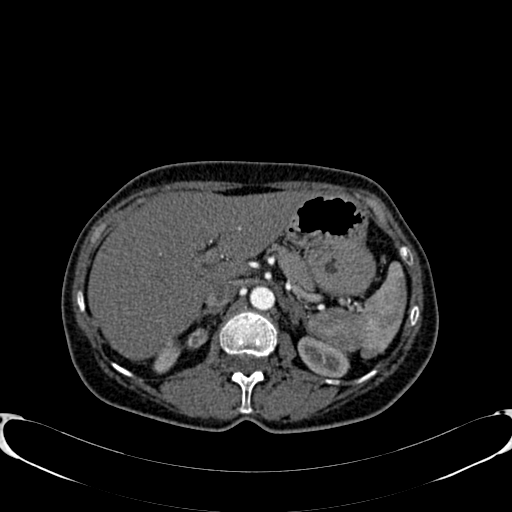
Picture 1: Contrast-enhanced CT (arterial phase), axial slice, soft-tissue window (W 450, L 110).
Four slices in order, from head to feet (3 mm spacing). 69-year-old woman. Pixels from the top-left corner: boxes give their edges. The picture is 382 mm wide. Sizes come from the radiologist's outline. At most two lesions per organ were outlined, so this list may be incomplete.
FINDINGS: The edge of the right renal mass is seen (0.8 × 0.7 cm); box (left=164, top=337, right=173, bottom=346).
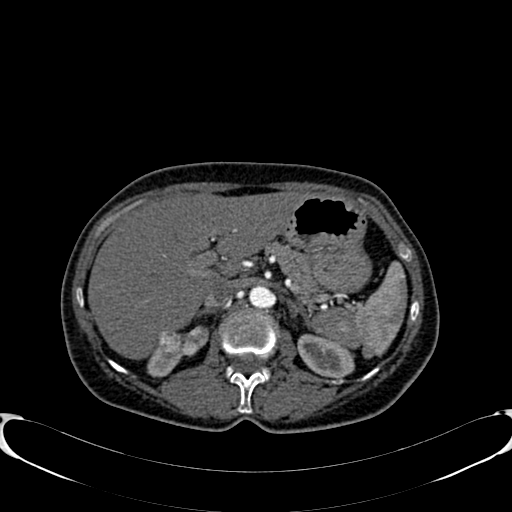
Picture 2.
FINDINGS: The picture shows the outer part of the right renal mass, 1.6 × 1.4 cm; box (left=159, top=332, right=179, bottom=350).
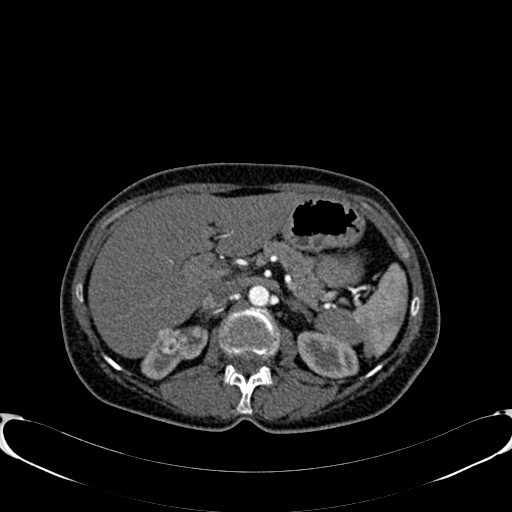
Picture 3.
FINDINGS: The picture shows the edge of the right renal mass, 2.3 × 2.0 cm; box (left=156, top=328, right=185, bottom=353).
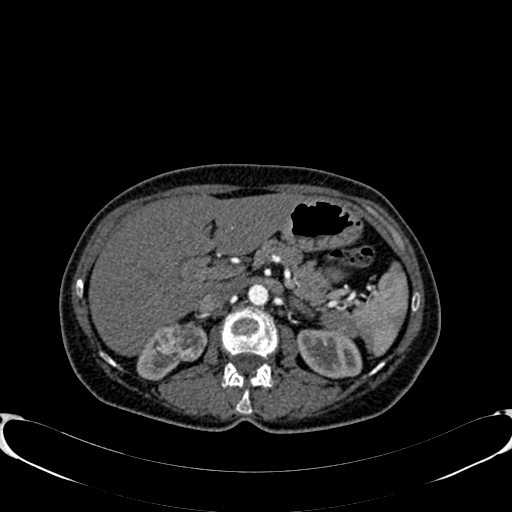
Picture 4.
FINDINGS: The picture shows a right renal mass, 3.0 × 2.6 cm, mean 105 HU; box (left=156, top=323, right=193, bottom=356).
IMPRESSION: Pathology of the right renal mass: renal cell carcinoma of the clear cell type.